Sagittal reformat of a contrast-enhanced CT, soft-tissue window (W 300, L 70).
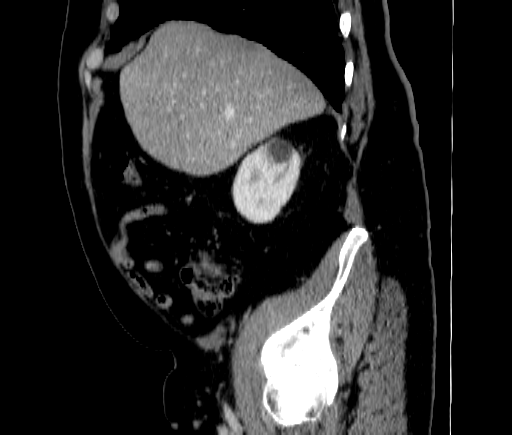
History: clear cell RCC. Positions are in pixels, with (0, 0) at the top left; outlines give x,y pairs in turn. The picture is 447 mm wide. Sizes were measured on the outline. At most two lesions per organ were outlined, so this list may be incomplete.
- Mass in the right kidney: 26 × 21 mm, about 25 HU; outline (277,137,280,138,281,140,287,140,290,144,293,153,290,160,281,165,275,165,272,162,268,153,269,150,269,146,271,141,274,138)